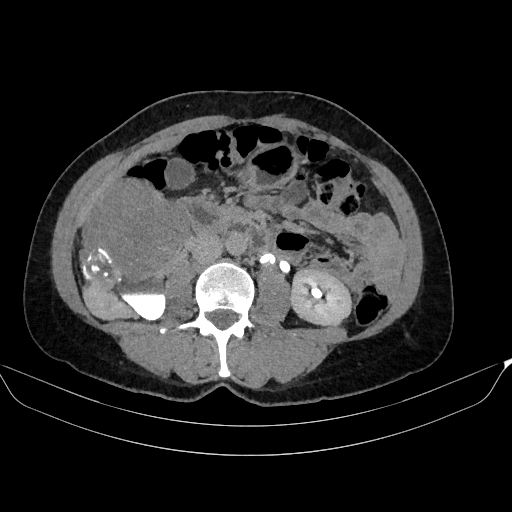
Axial slice of a contrast-enhanced CT (delayed phase), soft-tissue window (W 350, L 50).
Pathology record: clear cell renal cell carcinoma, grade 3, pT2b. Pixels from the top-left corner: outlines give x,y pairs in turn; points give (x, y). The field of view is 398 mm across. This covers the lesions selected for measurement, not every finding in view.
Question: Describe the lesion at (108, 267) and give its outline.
Answer: Right renal lesion, 35 mm in long axis; outline (99,248,106,252,120,273,121,279,116,284,111,287,101,287,86,279,83,273,82,263,84,255,89,249).
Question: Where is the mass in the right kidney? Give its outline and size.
Answer: Outline (122,179,138,180,168,198,182,211,188,224,184,244,172,261,154,275,135,281,126,277,107,252,91,239,86,226,89,209,96,197,109,184), 81 mm in long axis.